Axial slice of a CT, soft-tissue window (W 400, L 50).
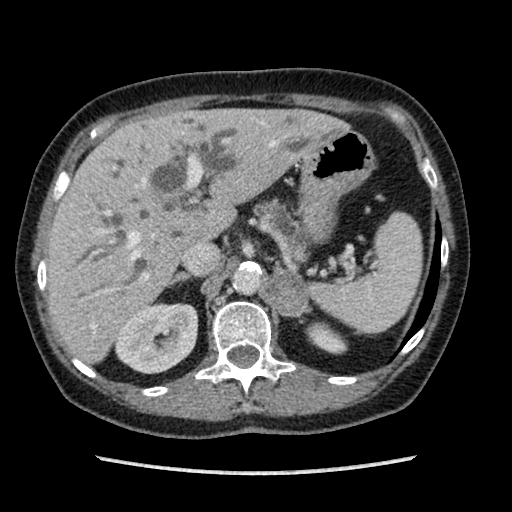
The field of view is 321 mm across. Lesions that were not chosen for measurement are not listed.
FINDINGS: The picture shows a mass in the left adrenal gland, 3.0 × 2.4 cm, mean 65 HU.